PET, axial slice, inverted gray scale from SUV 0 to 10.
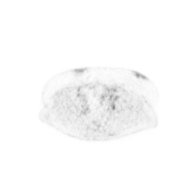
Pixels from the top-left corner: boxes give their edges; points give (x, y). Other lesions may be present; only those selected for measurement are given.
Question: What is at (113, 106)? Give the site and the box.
Answer: Pelvic lymph node, mean SUV about 3; box (left=112, top=105, right=115, bottom=109).